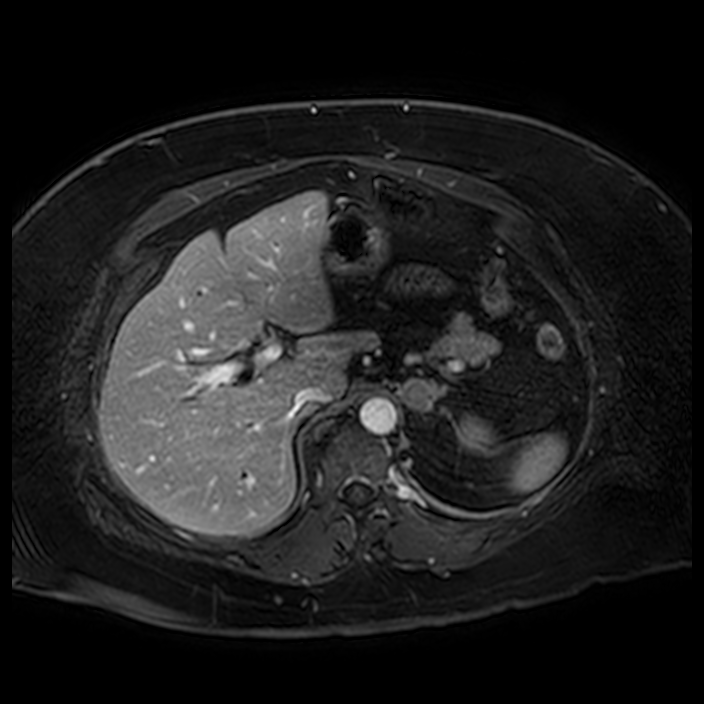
Post-contrast fat-suppressed T1-weighted MRI, axial slice.
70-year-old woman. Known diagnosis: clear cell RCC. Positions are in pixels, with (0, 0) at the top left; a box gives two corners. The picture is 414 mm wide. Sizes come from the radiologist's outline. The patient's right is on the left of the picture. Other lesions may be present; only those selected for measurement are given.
- Left adrenal lesion: 2.0 cm in long axis; box x1=402 y1=377 x2=433 y2=409